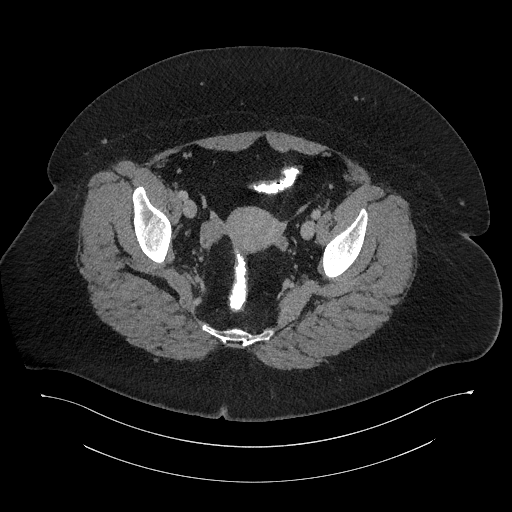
Picture 1: Contrast-enhanced CT (venous phase), axial slice, soft-tissue window.
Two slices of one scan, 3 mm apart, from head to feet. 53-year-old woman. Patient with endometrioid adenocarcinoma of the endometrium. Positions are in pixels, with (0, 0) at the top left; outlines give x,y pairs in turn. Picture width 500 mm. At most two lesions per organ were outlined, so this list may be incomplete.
[{"finding": "uterus (wall and tumor together)", "details": "55 × 46 mm", "outline": "(251,206,264,210,282,222,282,230,264,248,251,253,240,251,232,239,227,224,231,212,238,207)"}]
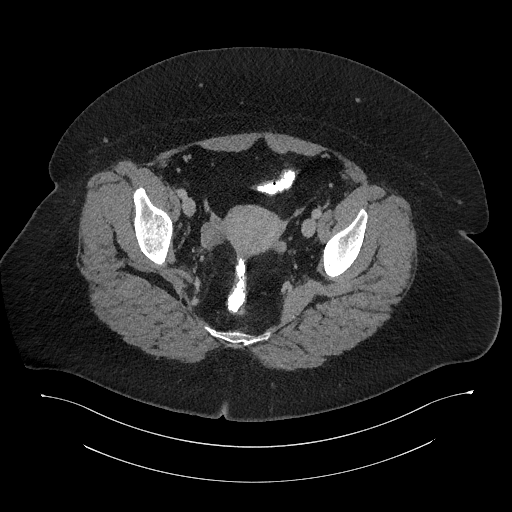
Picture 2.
[{"finding": "uterus (wall and tumor together)", "details": "58 mm in long axis", "outline": "(237,205,255,205,267,209,276,215,282,228,268,250,250,256,242,256,237,252,227,234,224,223,225,216,231,207)"}]